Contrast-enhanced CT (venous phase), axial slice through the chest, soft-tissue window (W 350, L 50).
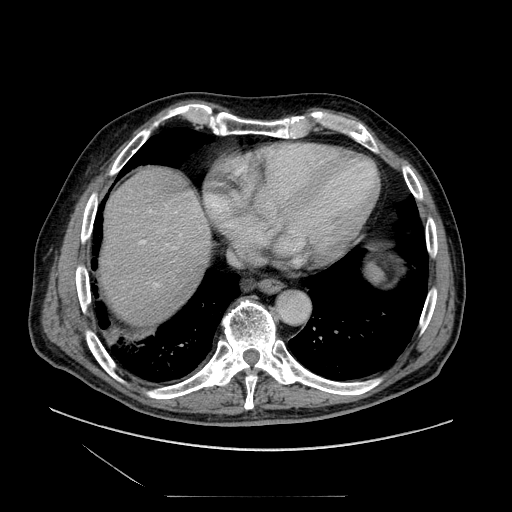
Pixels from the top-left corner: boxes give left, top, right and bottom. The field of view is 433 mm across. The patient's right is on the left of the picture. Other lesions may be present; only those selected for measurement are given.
FINDINGS: Mediastinal lymph node: 1.6 × 1.2 cm, mean −15 HU; <box>239 278 257 292</box>.